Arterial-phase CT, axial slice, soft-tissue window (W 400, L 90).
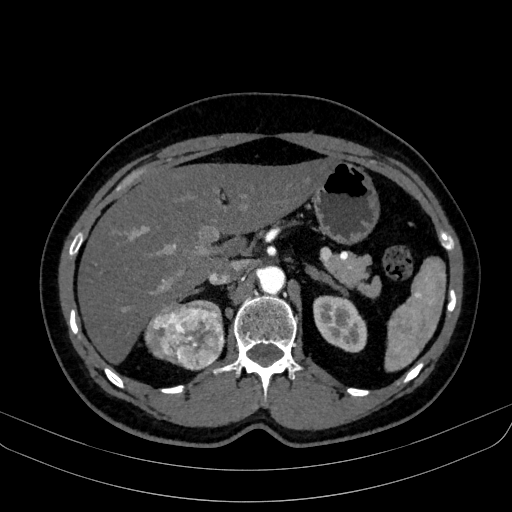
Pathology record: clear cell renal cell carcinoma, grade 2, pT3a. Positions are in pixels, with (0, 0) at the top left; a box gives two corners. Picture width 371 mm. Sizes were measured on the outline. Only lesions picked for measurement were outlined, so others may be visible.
FINDINGS: The picture shows a right renal mass, 47 mm in long axis; box x1=163 y1=307 x2=223 y2=369.